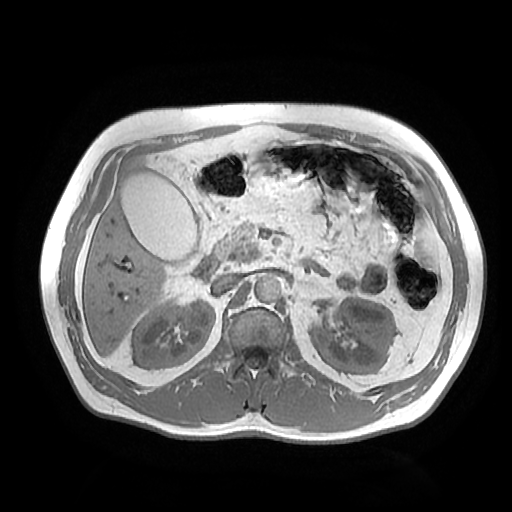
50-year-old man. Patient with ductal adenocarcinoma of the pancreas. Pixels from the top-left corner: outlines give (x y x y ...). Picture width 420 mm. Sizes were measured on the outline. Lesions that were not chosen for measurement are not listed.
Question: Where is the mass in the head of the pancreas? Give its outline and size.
Answer: Outline (256 243 257 249 262 254 259 258 248 263 235 262 229 260 234 250 242 244), 28 × 16 mm.
In-phase T1-weighted MRI, axial slice.